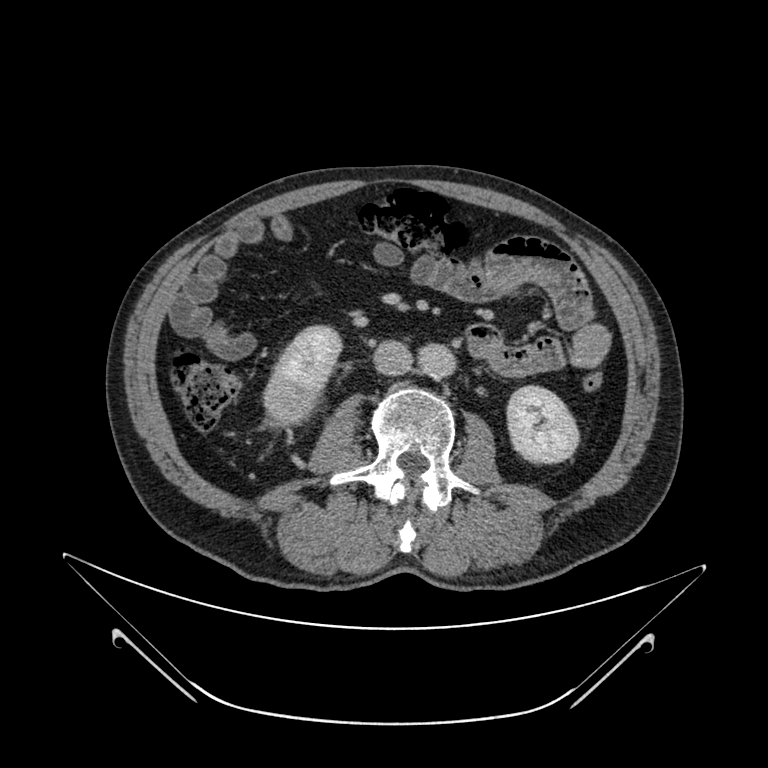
Picture 1: Venous-phase CT, axial slice, soft-tissue window (W 400, L 50).
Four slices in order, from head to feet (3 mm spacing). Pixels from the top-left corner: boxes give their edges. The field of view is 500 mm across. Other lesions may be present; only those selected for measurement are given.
- Edge of the outlined region in the right kidney: 3.7 × 3.5 cm; box (left=263, top=374, right=317, bottom=428)
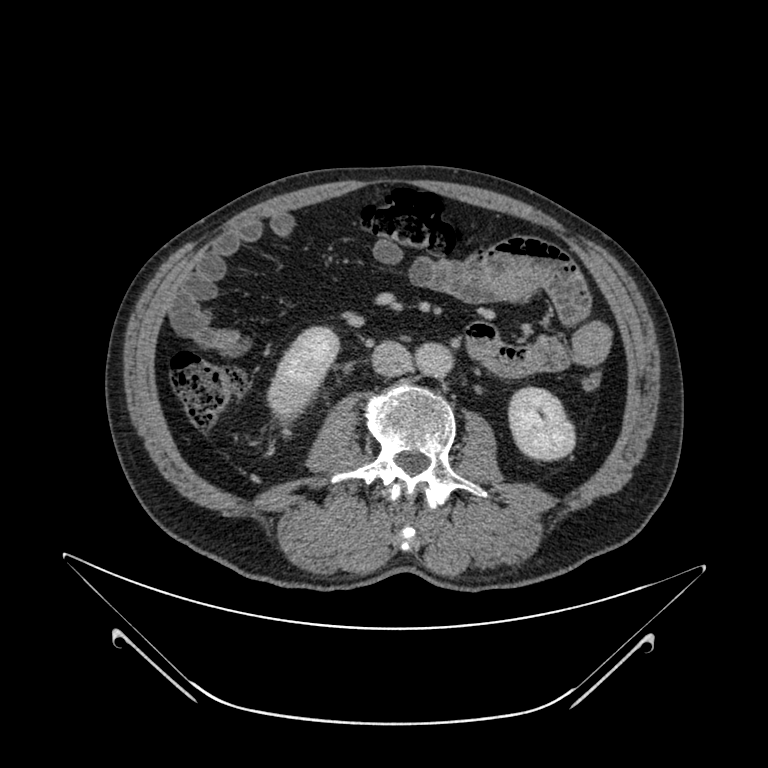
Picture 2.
- Outer part of the outlined region in the right kidney: 3.1 × 2.9 cm; box (left=268, top=376, right=313, bottom=418)
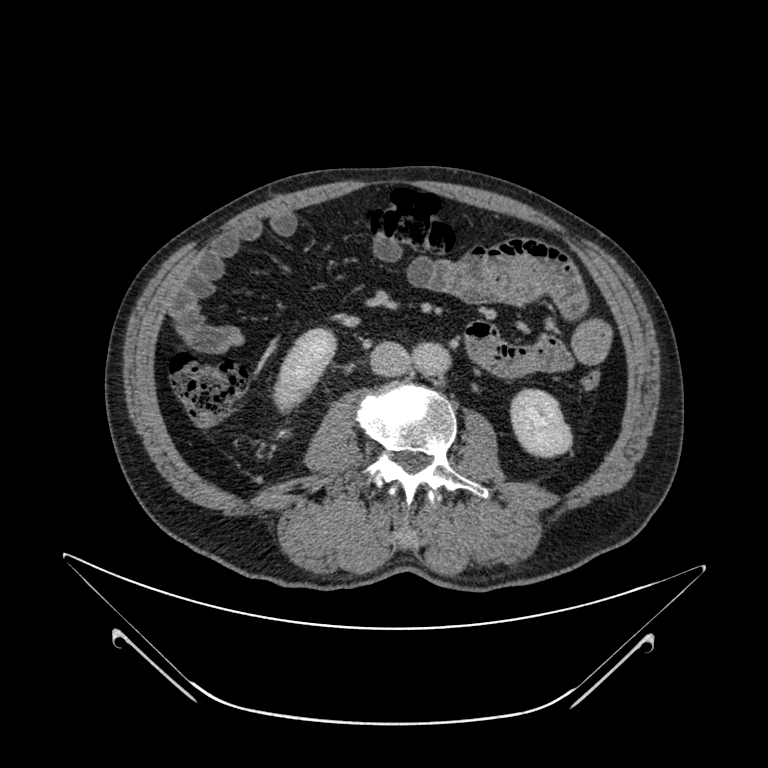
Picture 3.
- Edge of the outlined region in the right kidney: 2.3 × 2.3 cm; box (left=273, top=379, right=307, bottom=412)
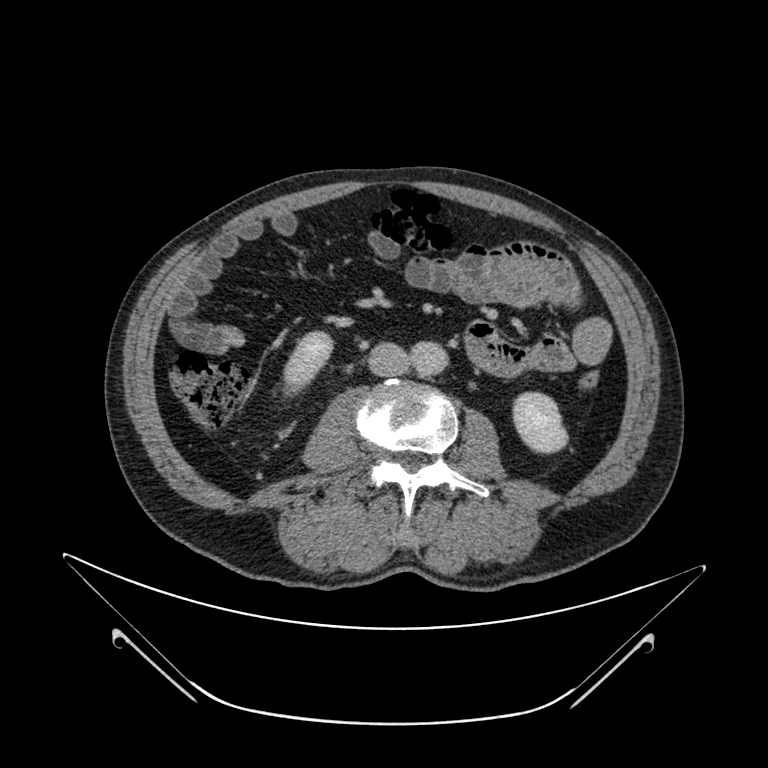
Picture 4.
- Edge of the outlined region in the right kidney: 1.7 × 1.4 cm; box (left=281, top=381, right=304, bottom=401)